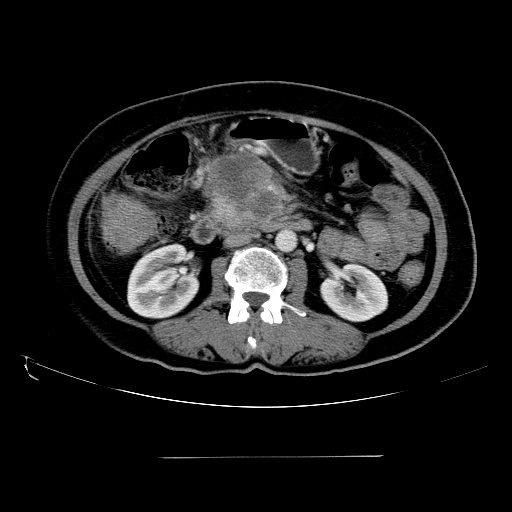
Picture 1: Contrast-enhanced CT, axial slice, soft-tissue window (W 300, L 70), mean of 3 thin slices.
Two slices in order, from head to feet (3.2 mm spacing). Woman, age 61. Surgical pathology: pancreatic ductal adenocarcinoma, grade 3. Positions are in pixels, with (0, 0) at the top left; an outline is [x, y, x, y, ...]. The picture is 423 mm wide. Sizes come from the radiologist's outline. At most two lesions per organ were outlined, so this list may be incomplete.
FINDINGS: The picture shows a tumor in the head of the pancreas, 72 mm in long axis, mean 65 HU; outline [245, 152, 255, 156, 272, 170, 275, 178, 285, 193, 285, 203, 281, 214, 268, 220, 243, 227, 228, 227, 218, 223, 211, 215, 211, 201, 205, 191, 209, 165, 215, 159].
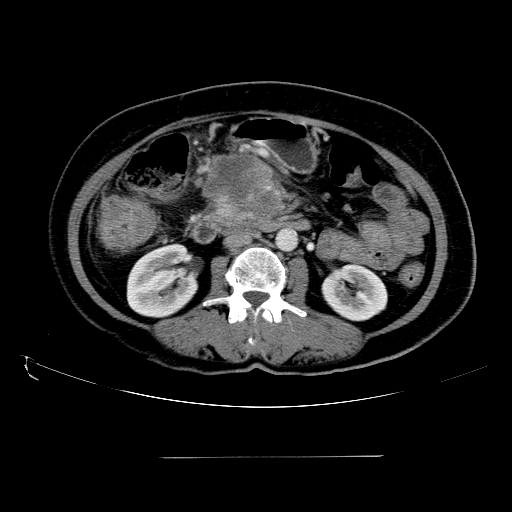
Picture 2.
FINDINGS: Tumor in the head of the pancreas: 71 × 63 mm, averaging 65 HU; outline [245, 154, 254, 156, 269, 166, 282, 197, 282, 207, 280, 211, 260, 221, 244, 225, 227, 225, 218, 222, 213, 217, 209, 201, 202, 192, 202, 186, 213, 159, 219, 156].